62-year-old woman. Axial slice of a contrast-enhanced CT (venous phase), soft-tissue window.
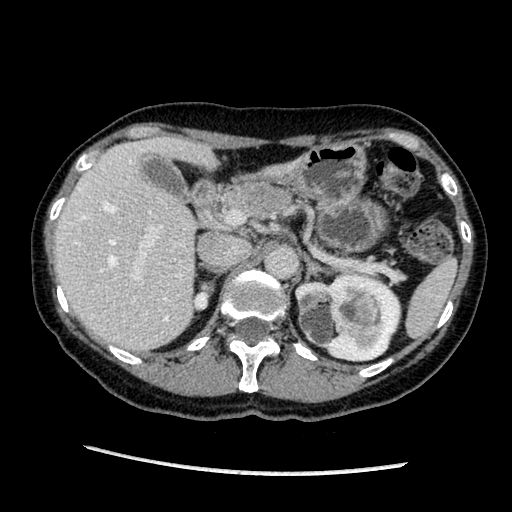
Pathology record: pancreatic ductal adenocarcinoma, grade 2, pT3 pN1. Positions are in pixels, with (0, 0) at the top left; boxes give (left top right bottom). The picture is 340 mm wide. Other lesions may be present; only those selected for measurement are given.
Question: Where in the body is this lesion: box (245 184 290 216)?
Answer: Mass in the body of the pancreas, 32 × 22 mm.